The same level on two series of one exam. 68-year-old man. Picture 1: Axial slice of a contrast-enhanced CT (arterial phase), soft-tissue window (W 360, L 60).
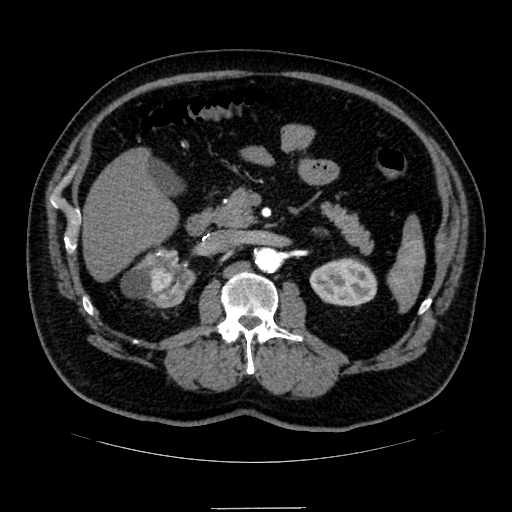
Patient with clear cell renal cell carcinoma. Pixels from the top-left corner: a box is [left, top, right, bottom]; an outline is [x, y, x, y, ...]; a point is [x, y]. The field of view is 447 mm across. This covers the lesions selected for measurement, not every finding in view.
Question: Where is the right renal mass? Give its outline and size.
Answer: Outline [131, 270, 143, 270, 148, 272, 150, 286, 146, 295, 133, 298, 122, 293, 120, 283, 125, 272], 2.9 cm in long axis, about 5 HU.
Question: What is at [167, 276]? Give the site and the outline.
Answer: Region outlined for the mass in the right kidney (part 1 of 2); outline [154, 268, 162, 268, 167, 270, 171, 277, 169, 285, 159, 291, 154, 291, 152, 288, 150, 274, 152, 269].
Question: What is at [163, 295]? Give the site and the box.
Answer: Region outlined for the mass in the right kidney (part 2 of 2); box [158, 293, 166, 298].
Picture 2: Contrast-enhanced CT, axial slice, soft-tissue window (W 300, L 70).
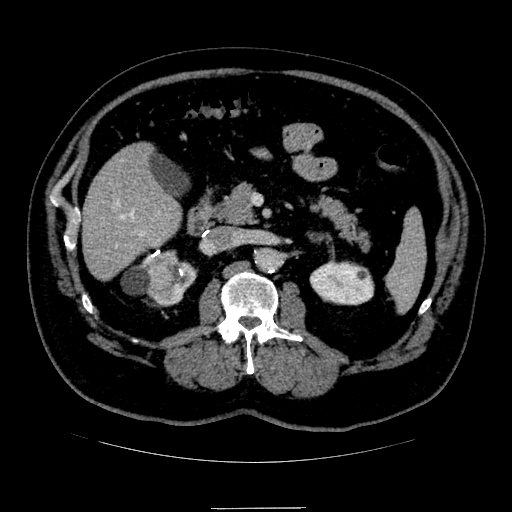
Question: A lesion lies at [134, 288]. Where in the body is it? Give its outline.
Answer: Right renal mass, 2.8 × 2.5 cm, about 10 HU; outline [133, 267, 139, 267, 147, 270, 150, 284, 148, 289, 144, 292, 137, 294, 127, 293, 122, 290, 121, 287, 121, 278, 122, 274, 128, 269].
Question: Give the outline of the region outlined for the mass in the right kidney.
Answer: Outline [160, 263, 167, 266, 173, 276, 169, 291, 166, 295, 161, 295, 158, 290, 153, 288, 151, 282, 149, 269, 152, 264].